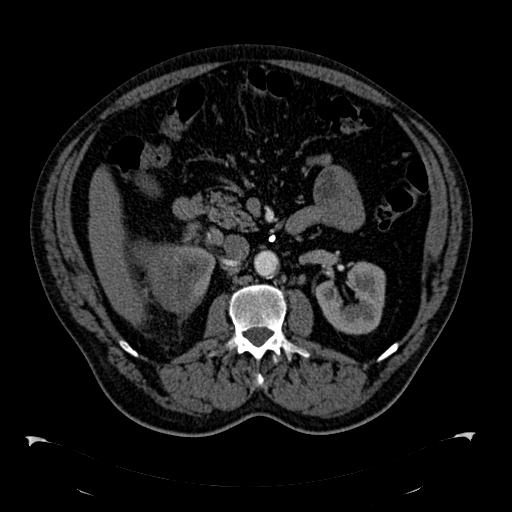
Picture 1: Axial slice of a contrast-enhanced CT, soft-tissue window (W 450, L 110), mean of 3 thin slices. 441 mm wide.
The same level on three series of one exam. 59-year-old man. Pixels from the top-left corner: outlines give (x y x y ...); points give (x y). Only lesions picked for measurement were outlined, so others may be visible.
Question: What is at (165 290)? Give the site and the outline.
Answer: Tumor in the right kidney, 78 × 62 mm, mean 35 HU; outline (137 241 149 241 168 245 195 245 205 249 211 257 212 265 207 289 197 306 181 313 161 308 150 292 145 269 131 261 129 256 130 244).
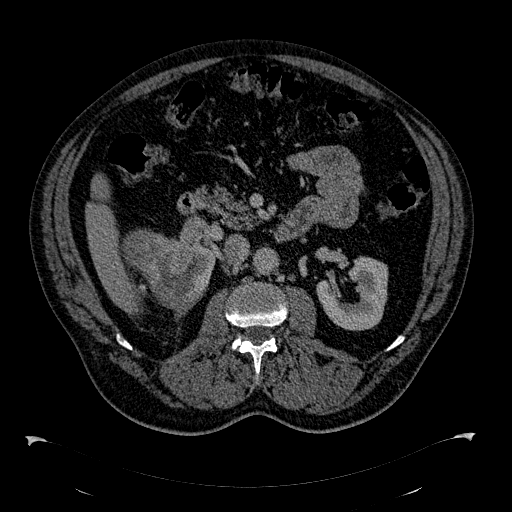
Picture 2: Contrast-enhanced CT, axial slice, soft-tissue window (W 450, L 110). 441 mm wide.
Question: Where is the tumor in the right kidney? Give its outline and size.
Answer: Outline (151 230 184 241 201 252 204 266 197 294 189 307 173 309 164 306 154 296 144 276 125 260 123 242 131 231), 83 × 54 mm, about 55 HU.
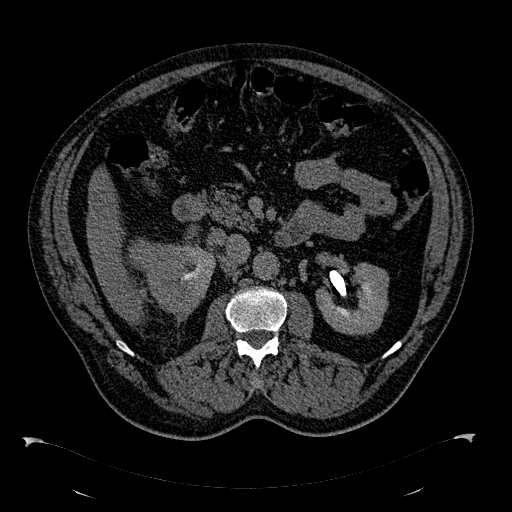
Picture 3: Delayed-phase CT, axial slice, soft-tissue window (W 450, L 110). 438 mm wide.
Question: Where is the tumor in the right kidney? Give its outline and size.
Answer: Outline (141 236 154 245 173 244 198 248 213 257 214 267 207 288 192 310 184 313 169 313 155 302 148 288 144 272 135 267 128 257 127 244 131 237), 81 mm in long axis, about 65 HU.
Mean attenuation of the tumor in the right kidney: 35 HU on picture 1, 55 HU on picture 2 and 65 HU on picture 3 (delayed phase).
Tissue diagnosis of the tumor in the right kidney: renal cell carcinoma of the clear cell type.